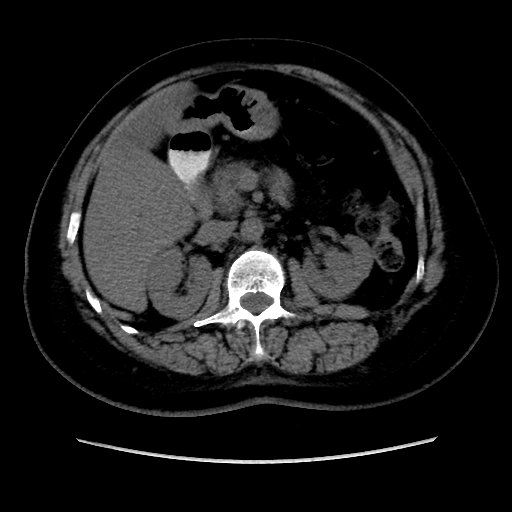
Picture 1: CT, axial slice, soft-tissue window.
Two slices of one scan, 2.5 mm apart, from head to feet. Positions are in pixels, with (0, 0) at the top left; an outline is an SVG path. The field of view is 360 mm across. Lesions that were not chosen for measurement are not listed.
A pancreatic mass is seen (19 × 16 mm); outline M237 161L241 162L245 168L243 178L236 184L232 185L225 183L220 177L221 167L230 162Z.
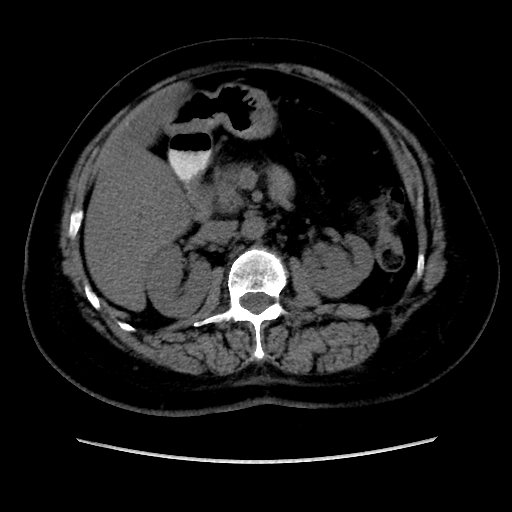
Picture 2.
A pancreatic mass is seen (17 × 16 mm); outline M228 163H236L240 164L241 168V173L236 183L229 184L224 182L220 178L219 171L223 164Z.